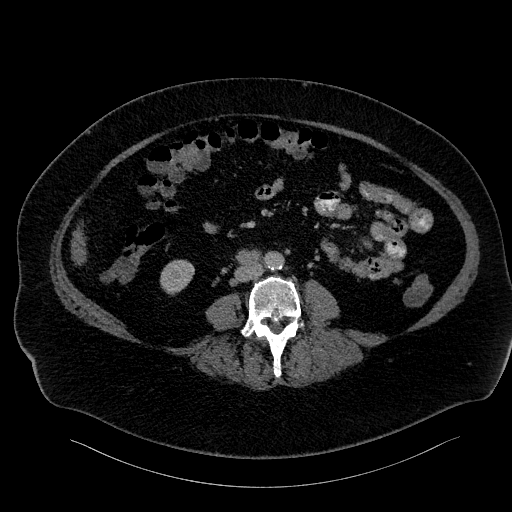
CT, axial slice, soft-tissue window.
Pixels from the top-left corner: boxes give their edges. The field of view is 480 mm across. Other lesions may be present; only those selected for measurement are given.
A retroperitoneal lymph node is seen (25 × 15 mm); box (left=235, top=249, right=260, bottom=264).